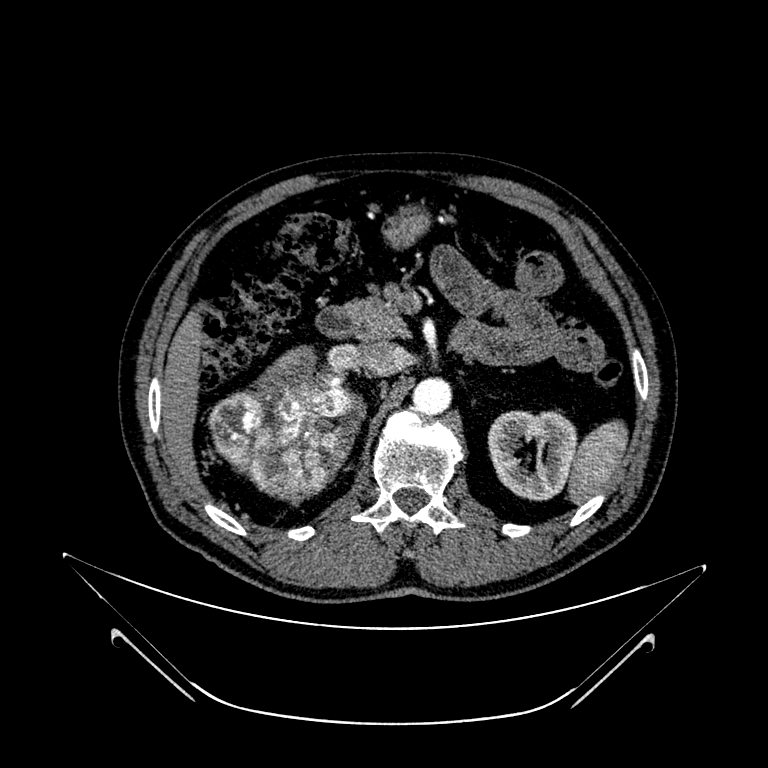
Picture 1: Arterial-phase CT, axial slice, soft-tissue window (W 300, L 70).
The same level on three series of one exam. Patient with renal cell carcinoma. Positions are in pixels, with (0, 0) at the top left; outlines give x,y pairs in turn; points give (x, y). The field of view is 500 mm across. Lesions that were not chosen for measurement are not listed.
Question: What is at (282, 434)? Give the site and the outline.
Answer: Outlined region in the right kidney, 114 × 85 mm, about 80 HU; outline (311,345,317,353,320,366,325,368,329,350,341,345,353,345,359,350,361,360,357,367,348,371,344,378,347,385,363,398,365,412,349,454,330,482,307,498,289,502,267,495,228,464,215,448,208,424,212,410,224,398,253,382,270,363,295,346).
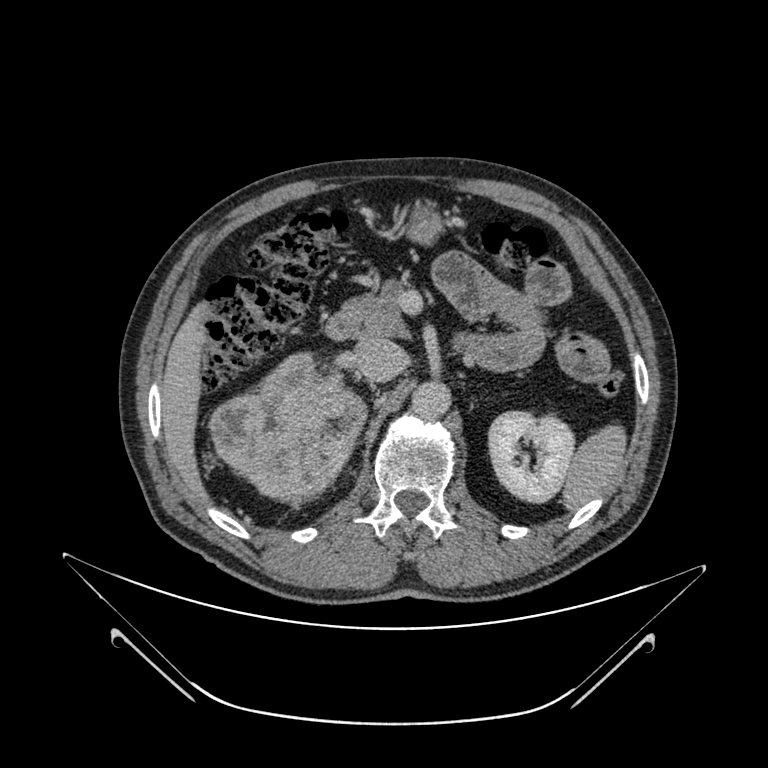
Picture 2: Contrast-enhanced CT (venous phase), axial slice, soft-tissue window (W 400, L 50).
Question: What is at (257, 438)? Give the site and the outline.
Answer: Outlined region in the right kidney (part 1 of 2), 102 × 96 mm, mean 75 HU; outline (306,351,313,355,318,370,326,374,334,373,345,379,350,389,360,398,364,421,358,442,330,486,314,498,292,504,265,496,220,457,213,446,209,422,216,406,249,392,292,353).
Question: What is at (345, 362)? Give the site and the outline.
Answer: Outlined region in the right kidney (part 2 of 2), 16 × 12 mm; outline (350,350,356,353,356,360,354,365,349,368,339,367,335,364,335,359,342,351).
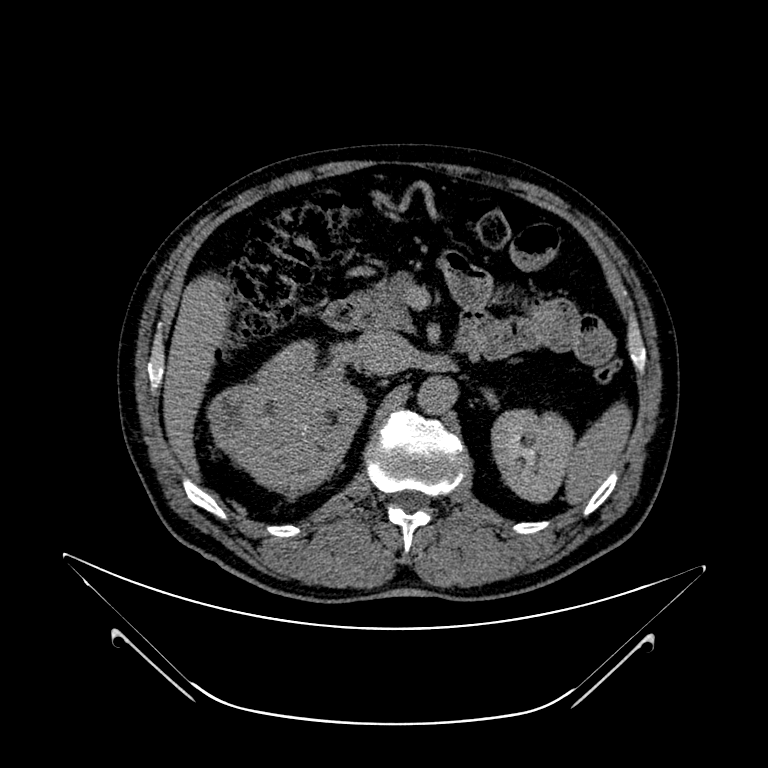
Picture 3: Axial slice of a contrast-enhanced CT (delayed phase), soft-tissue window (W 300, L 70), mean of 3 thin slices.
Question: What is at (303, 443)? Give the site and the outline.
Answer: Outlined region in the right kidney, 109 × 85 mm, about 55 HU; outline (304,342,312,344,315,351,315,366,321,369,331,360,332,347,339,343,347,343,352,347,352,355,345,364,345,379,361,398,363,410,340,464,323,484,299,495,276,492,251,478,215,441,206,418,211,399,220,392,244,383,292,344).
The outlined region in the right kidney measures 80 HU on picture 1 (arterial phase), 75 HU on picture 2 (venous phase) and 55 HU on picture 3 (delayed phase).